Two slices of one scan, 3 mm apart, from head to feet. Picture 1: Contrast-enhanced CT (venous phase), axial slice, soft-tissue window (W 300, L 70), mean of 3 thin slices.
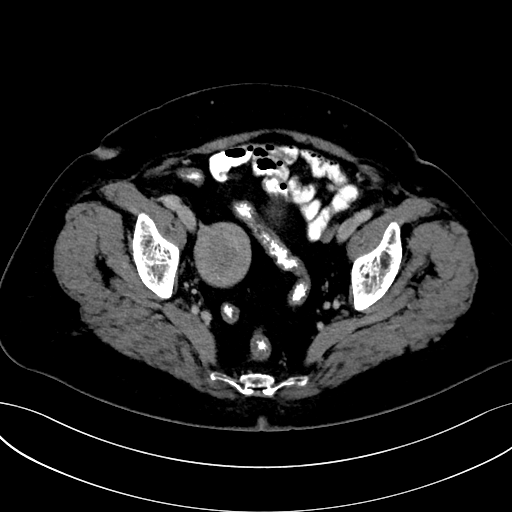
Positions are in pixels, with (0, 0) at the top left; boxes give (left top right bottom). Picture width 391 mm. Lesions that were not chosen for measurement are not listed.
FINDINGS: Uterus with the tumor inside it: 5.1 × 4.3 cm; box (194 221 250 287).
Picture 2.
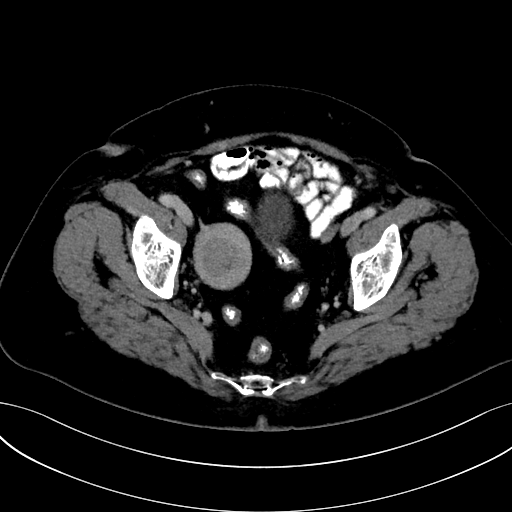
FINDINGS: Uterus with the tumor inside it: 5.3 × 4.4 cm; box (193 222 251 290).
IMPRESSION: Pathology of the tumor in the uterus: endometrioid endometrial carcinoma.